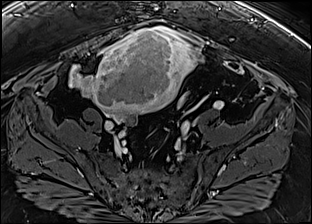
Picture 1: Axial slice of a post-contrast fat-suppressed T1-weighted MRI.
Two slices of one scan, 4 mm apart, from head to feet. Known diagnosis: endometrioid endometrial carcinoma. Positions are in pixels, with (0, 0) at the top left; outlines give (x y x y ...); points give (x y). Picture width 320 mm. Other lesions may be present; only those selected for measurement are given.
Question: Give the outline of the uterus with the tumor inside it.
Answer: Outline (152 29 190 47 195 55 196 65 184 77 175 97 162 108 147 113 131 114 118 123 94 102 93 81 104 54 132 32), 115 × 82 mm.
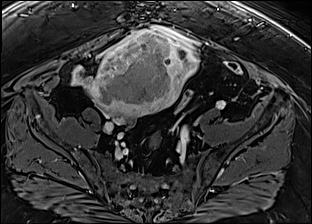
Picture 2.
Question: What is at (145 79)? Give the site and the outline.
Answer: Uterus with the tumor inside it, 118 mm in long axis; outline (138 30 153 30 192 46 198 56 198 67 168 106 118 124 94 105 92 88 99 64 108 50).